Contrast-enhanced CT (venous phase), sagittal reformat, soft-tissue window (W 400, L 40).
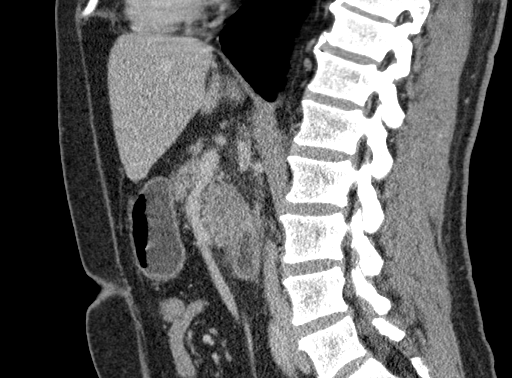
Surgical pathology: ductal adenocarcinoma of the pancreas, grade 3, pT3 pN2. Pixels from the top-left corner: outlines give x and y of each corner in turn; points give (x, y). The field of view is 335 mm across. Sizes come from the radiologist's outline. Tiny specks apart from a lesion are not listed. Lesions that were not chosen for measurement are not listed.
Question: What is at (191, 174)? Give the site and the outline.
Answer: Tumor in the head of the pancreas (part 1 of 2), 19 mm in long axis; <outline>198 171 208 174 212 178 198 178 193 182 188 182 185 181 184 176 188 172</outline>.
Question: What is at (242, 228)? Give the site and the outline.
Answer: Tumor in the head of the pancreas (part 2 of 2), 45 mm in long axis, mean 60 HU; <outline>217 188 230 190 227 192 239 195 257 220 254 229 257 231 226 246 217 246 206 233 208 222 199 213 202 201 198 198 202 193</outline>.